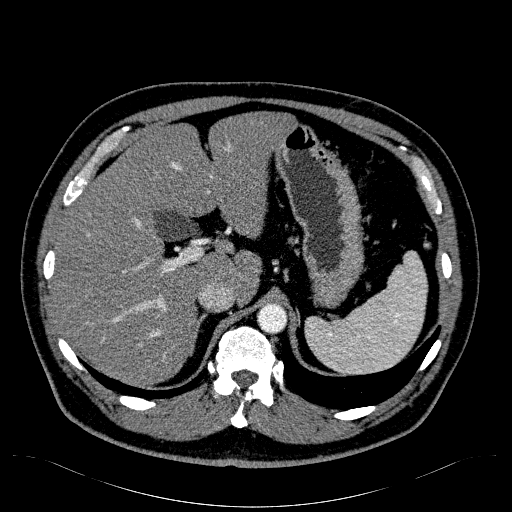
Picture 1: Contrast-enhanced CT, axial slice, soft-tissue window.
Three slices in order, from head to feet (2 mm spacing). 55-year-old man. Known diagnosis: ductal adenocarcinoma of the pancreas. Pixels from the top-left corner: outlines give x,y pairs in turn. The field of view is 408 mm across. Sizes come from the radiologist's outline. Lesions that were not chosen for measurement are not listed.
FINDINGS: Lymph node: 18 × 13 mm; outline (222,239,230,240,233,242,234,247,233,253,231,254,227,253,223,255,217,252,215,250,215,241).
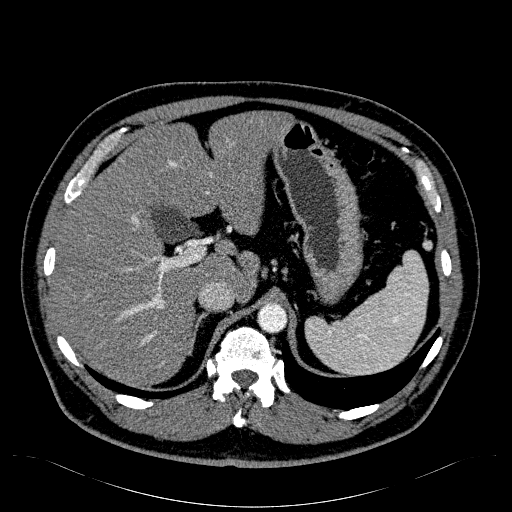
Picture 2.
FINDINGS: The picture shows a lymph node, 20 × 14 mm; outline (223,240,235,242,238,248,237,256,227,257,219,254,215,248,216,242).
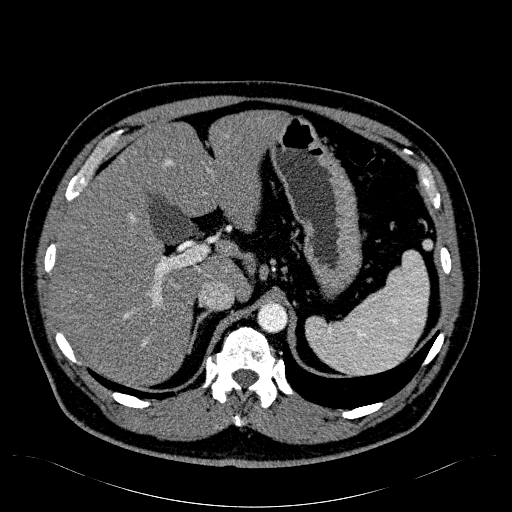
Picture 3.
FINDINGS: A lymph node is seen (22 × 14 mm); outline (224,241,230,241,236,243,242,250,241,257,238,259,229,259,217,253,216,250,217,243).